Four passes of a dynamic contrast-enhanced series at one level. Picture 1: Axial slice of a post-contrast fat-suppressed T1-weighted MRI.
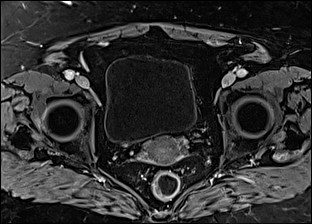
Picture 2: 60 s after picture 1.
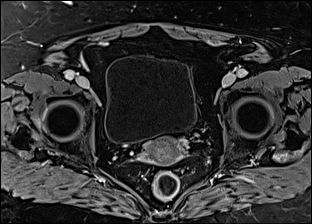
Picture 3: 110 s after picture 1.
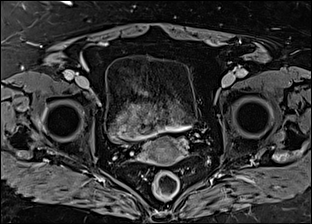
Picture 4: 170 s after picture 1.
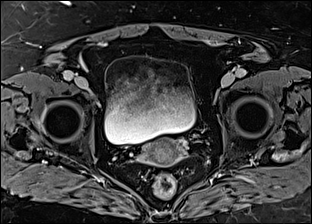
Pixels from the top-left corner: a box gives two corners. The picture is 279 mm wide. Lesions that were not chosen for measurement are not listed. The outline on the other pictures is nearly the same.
Uterus: 27 × 24 mm; box x1=149 y1=137 x2=177 y2=164.